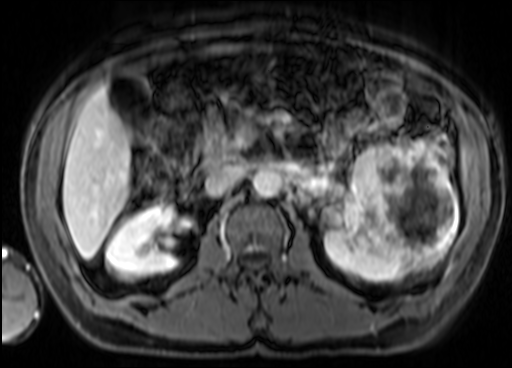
Picture 1: Axial slice of a post-contrast fat-suppressed T1-weighted MRI. 380 mm wide.
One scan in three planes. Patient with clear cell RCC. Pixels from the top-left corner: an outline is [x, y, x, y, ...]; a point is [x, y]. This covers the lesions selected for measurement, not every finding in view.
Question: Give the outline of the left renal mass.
Answer: Outline [400, 141, 424, 146, 441, 159, 456, 199, 454, 234, 442, 253, 419, 262, 402, 260, 362, 236, 348, 221, 344, 211, 344, 196, 354, 160, 365, 148, 379, 142], 9.7 cm in long axis.
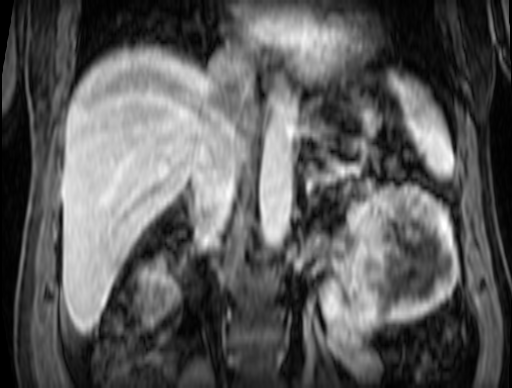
Picture 2: Post-contrast fat-suppressed T1-weighted MRI, coronal reformat. 380 mm wide.
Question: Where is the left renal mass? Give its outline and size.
Answer: Outline [368, 190, 413, 190, 421, 200, 446, 211, 451, 219, 449, 224, 452, 227, 456, 256, 452, 293, 414, 322, 379, 322, 369, 314, 354, 293, 344, 257, 355, 244, 340, 228, 348, 224, 346, 211], 10.4 × 8.4 cm.
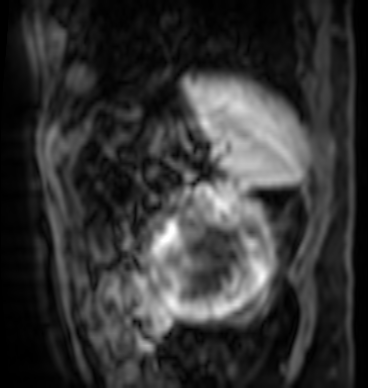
Picture 3: Post-contrast fat-suppressed T1-weighted MRI, sagittal reformat. 273 mm wide.
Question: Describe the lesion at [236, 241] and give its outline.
Answer: Left renal mass, 10.3 × 9.0 cm; outline [167, 190, 206, 190, 218, 202, 232, 202, 237, 206, 247, 206, 253, 210, 264, 211, 261, 227, 268, 236, 257, 244, 261, 257, 248, 291, 208, 322, 180, 322, 156, 293, 142, 257, 150, 245, 151, 235, 155, 228, 151, 219, 153, 215, 161, 212, 166, 200, 165, 191].
In three dimensions the left renal mass is 9.9 × 8.3 cm across and 9.9 cm from top to bottom, with a volume near 400 mL.